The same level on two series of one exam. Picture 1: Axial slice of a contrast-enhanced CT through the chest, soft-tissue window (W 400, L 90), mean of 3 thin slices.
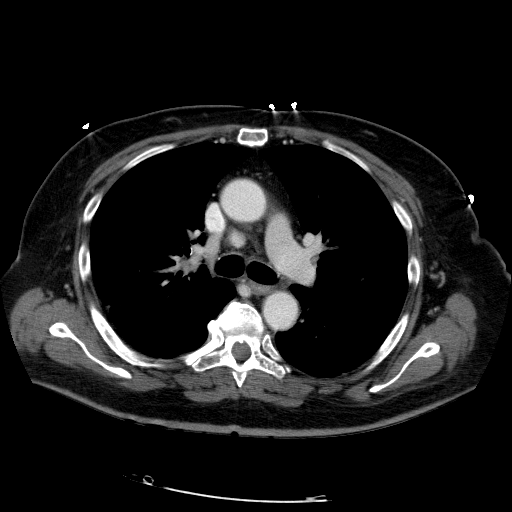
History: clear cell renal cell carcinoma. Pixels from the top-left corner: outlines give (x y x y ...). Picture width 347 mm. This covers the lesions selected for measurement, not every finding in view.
Selected for measurement: The picture shows a mediastinal lymph node, 12 mm in short axis, mean 140 HU; outline (229 227 234 227 242 233 245 240 243 246 237 247 228 244 227 231).
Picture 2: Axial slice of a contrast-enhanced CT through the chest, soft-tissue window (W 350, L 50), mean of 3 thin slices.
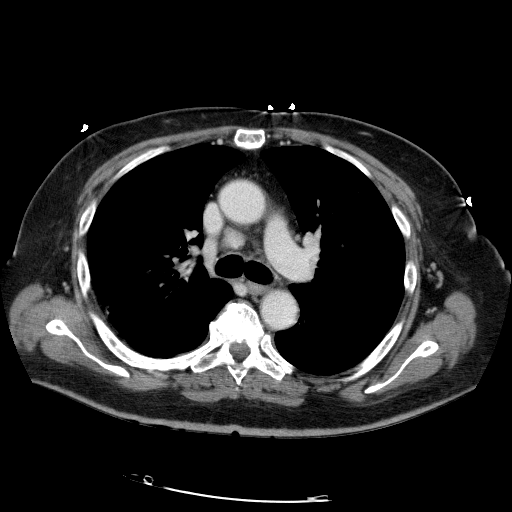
The picture shows a mediastinal lymph node, 17 × 15 mm, mean 105 HU; outline (226 228 231 228 242 234 244 237 243 244 235 248 223 248 221 245 224 230).
The mediastinal lymph node measures 140 HU on picture 1 and 105 HU on picture 2.